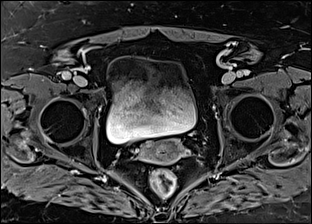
Post-contrast fat-suppressed T1-weighted MRI, axial slice.
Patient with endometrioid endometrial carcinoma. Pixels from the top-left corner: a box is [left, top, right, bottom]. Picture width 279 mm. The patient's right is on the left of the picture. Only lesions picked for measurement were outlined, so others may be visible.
The outer part of the uterus is seen (2.3 cm in long axis); box [151, 139, 173, 161].